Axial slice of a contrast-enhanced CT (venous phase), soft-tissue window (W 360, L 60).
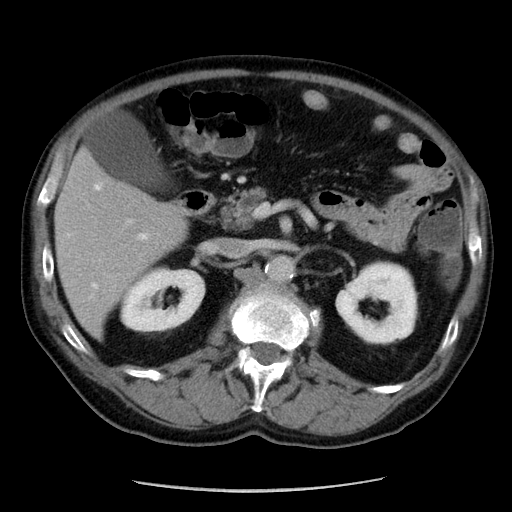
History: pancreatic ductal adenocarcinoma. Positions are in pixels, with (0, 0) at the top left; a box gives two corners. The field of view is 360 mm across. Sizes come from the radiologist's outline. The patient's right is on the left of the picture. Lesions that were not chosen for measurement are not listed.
Selected for measurement: A tumor in the pancreas is seen (24 × 22 mm, about 35 HU); box x1=221 y1=205 x2=252 y2=231.